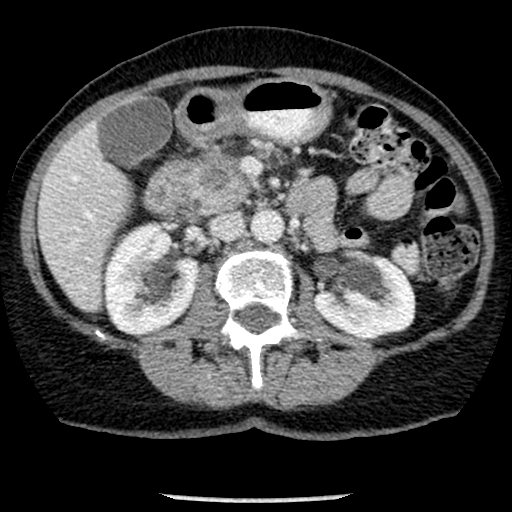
Picture 1: Contrast-enhanced CT, axial slice, soft-tissue window (W 350, L 50).
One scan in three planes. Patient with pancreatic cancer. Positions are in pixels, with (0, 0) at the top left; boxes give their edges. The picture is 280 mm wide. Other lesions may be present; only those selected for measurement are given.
A tumor in the pancreas is seen (2.3 × 2.3 cm, about 70 HU); box (left=196, top=152, right=235, bottom=192).
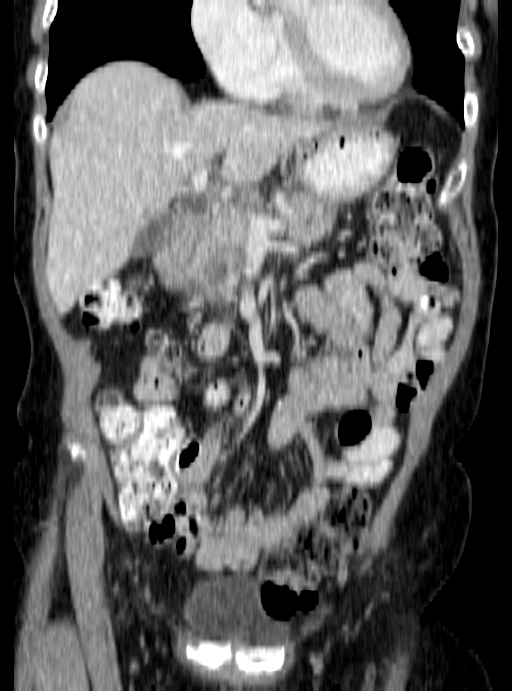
Picture 2: Contrast-enhanced CT, coronal reformat, soft-tissue window (W 350, L 50).
The picture shows a tumor in the pancreas, 2.9 × 2.1 cm, about 75 HU; box (left=193, top=241, right=235, bottom=290).
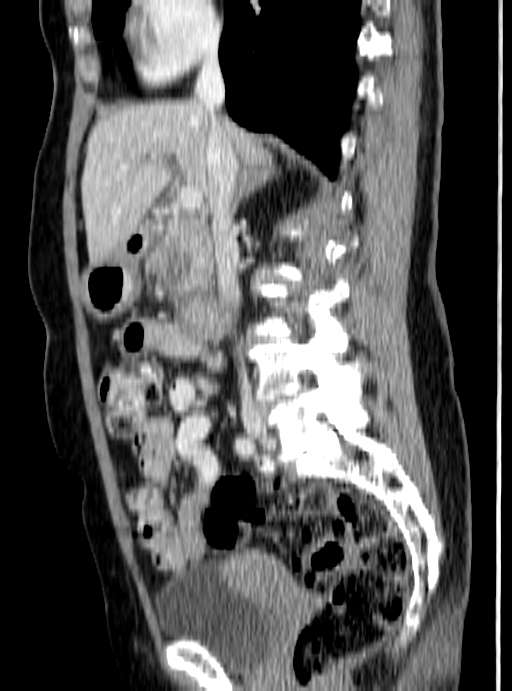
Picture 3: Sagittal reformat of a contrast-enhanced CT, soft-tissue window (W 350, L 50).
A tumor in the pancreas is seen (2.8 cm in long axis, averaging 70 HU); box (left=152, top=241, right=192, bottom=290).
In three dimensions the tumor in the pancreas is 2.4 × 2.3 × 2.7 cm (long axis, short axis, height), with a volume near 6.5 mL.